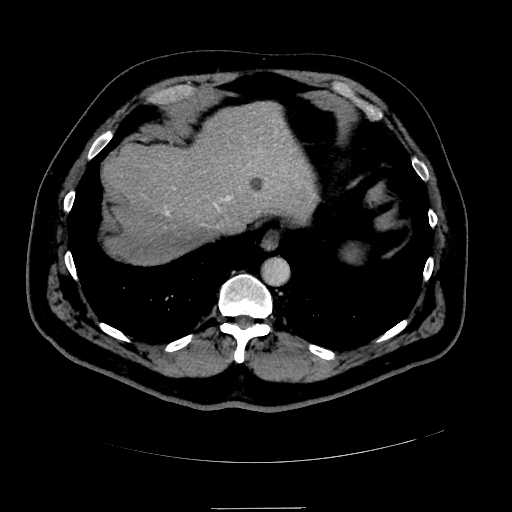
Picture 1: Axial slice of a contrast-enhanced CT, soft-tissue window (W 300, L 70).
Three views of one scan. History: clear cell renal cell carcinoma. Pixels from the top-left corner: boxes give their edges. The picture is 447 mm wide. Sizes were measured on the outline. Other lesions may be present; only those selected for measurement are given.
[{"finding": "hepatic lesion", "details": "14 × 13 mm, mean 25 HU", "box": "(left=249, top=177, right=263, bottom=191)"}]
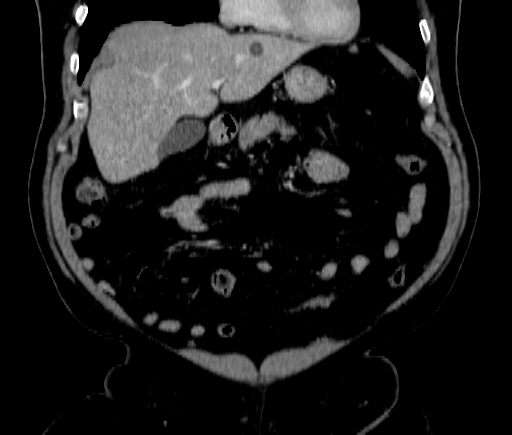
Picture 2: Coronal reformat of a contrast-enhanced CT, soft-tissue window (W 300, L 70).
[{"finding": "hepatic lesion", "details": "15 × 14 mm, mean 25 HU", "box": "(left=249, top=40, right=263, bottom=56)"}]
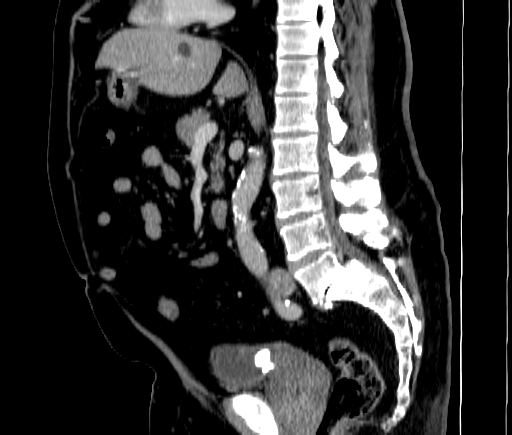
Picture 3: Contrast-enhanced CT, sagittal reformat, soft-tissue window (W 300, L 70).
[{"finding": "hepatic lesion", "details": "16 × 14 mm, mean 20 HU", "box": "(left=177, top=40, right=191, bottom=56)"}]
Over the whole scan the hepatic lesion measures 14 × 13 mm across and 15 mm from top to bottom, about 1.4 mL.